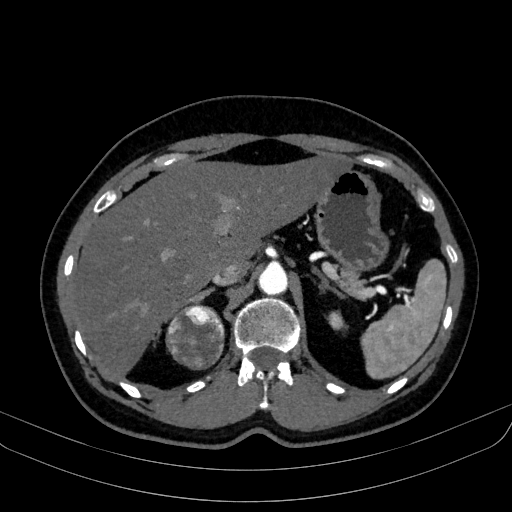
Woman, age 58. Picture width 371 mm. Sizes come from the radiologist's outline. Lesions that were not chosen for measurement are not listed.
The picture shows a tumor in the right kidney, 4.8 × 4.2 cm, about 70 HU.
The tumor in the right kidney proved to be clear cell RCC.
Arterial-phase CT, axial slice, soft-tissue window (W 400, L 90).